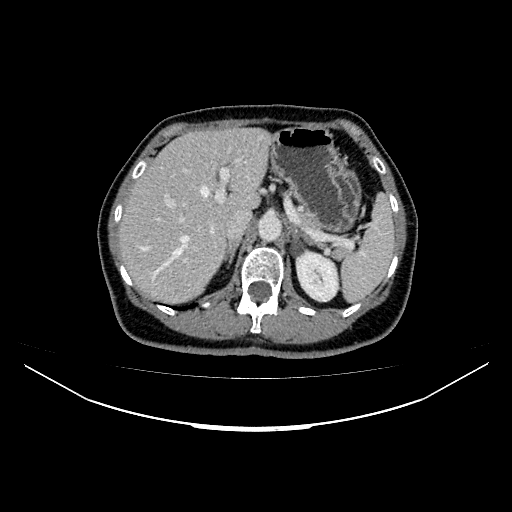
Picture 1: Axial slice of a venous-phase CT, soft-tissue window (W 350, L 50), mean of 3 thin slices.
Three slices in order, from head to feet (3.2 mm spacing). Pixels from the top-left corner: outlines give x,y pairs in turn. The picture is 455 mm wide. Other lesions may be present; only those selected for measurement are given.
FINDINGS:
1. The whole right adrenal gland is seen (16 × 7 mm); outline (231,245,235,245,236,249,228,260,225,260,224,255,227,247).
2. The outer part of the retroperitoneal lymph node is seen (6 mm in short axis); outline (298,231,302,231,307,234,313,245,307,245,298,234).
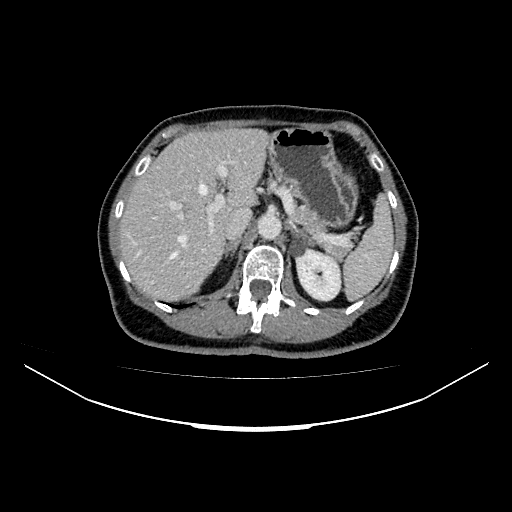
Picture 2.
FINDINGS:
1. The picture shows the whole right adrenal gland, 16 × 10 mm; outline (236,241,237,246,233,254,227,256,225,253,225,246,229,242).
2. A retroperitoneal lymph node is seen (8 mm in short axis); outline (300,230,311,237,315,245,311,245,294,236,294,231).
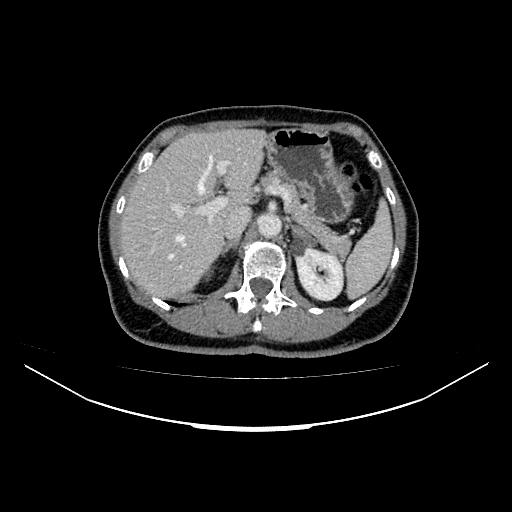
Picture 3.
FINDINGS:
1. The picture shows the whole right adrenal gland, 18 × 8 mm; outline (235,240,234,246,225,255,221,255,221,250,227,241).
2. Retroperitoneal lymph node: 11 mm in short axis; outline (291,225,297,225,316,240,317,246,309,245,293,237,291,231).